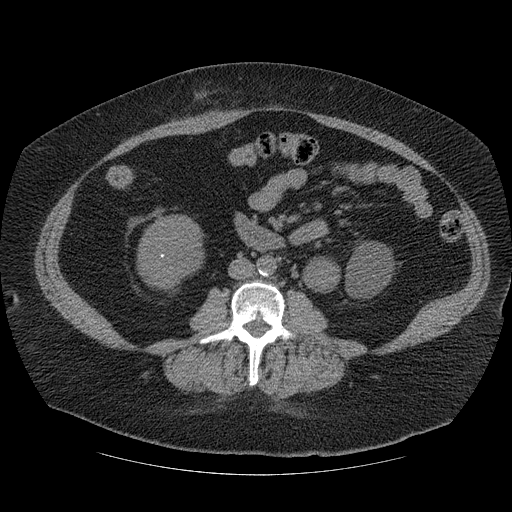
Picture 1: CT, axial slice, soft-tissue window (W 400, L 40).
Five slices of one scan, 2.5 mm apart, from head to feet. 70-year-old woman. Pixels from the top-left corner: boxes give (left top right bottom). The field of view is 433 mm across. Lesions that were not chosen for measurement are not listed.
Mass in the left kidney: 3.3 × 3.0 cm, about 25 HU; box (303 257 340 292).
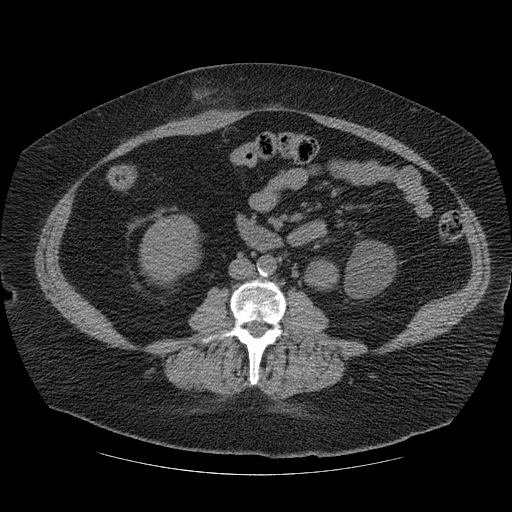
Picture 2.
Mass in the left kidney: 3.0 cm in long axis, about 25 HU; box (305 259 338 290).
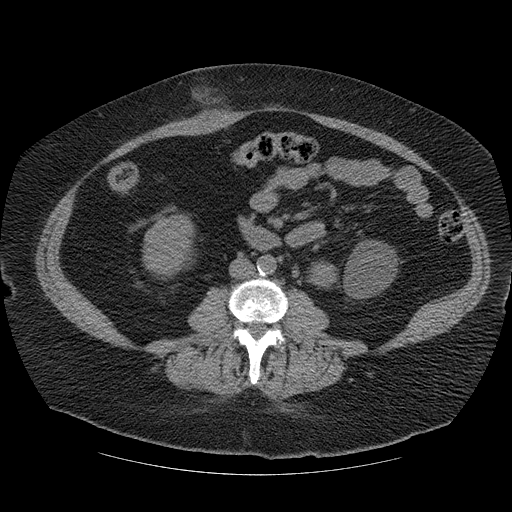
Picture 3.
The outer part of the mass in the left kidney is seen (2.5 cm in long axis); box (308 262 336 288).
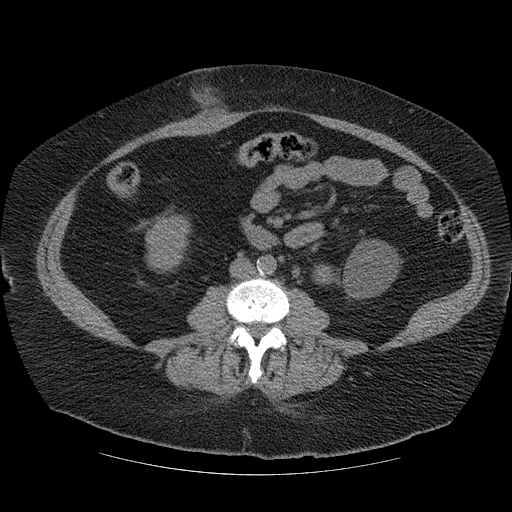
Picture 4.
The outer part of the mass in the left kidney is seen (1.9 cm in long axis); box (312 264 333 285).
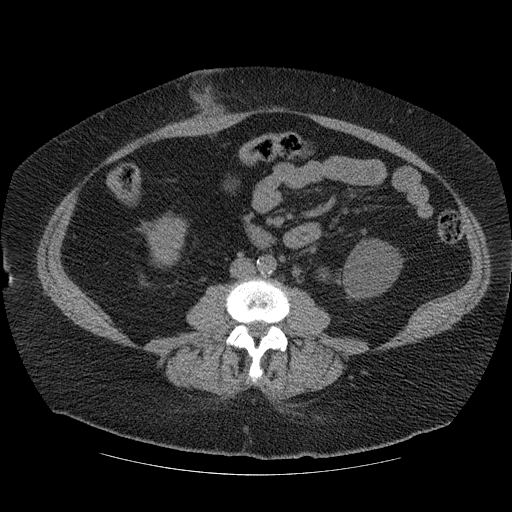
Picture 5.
Outer part of the mass in the left kidney: 1.3 × 1.2 cm; box (316 268 330 281).
Tissue diagnosis of the mass in the left kidney: clear cell renal cell carcinoma.